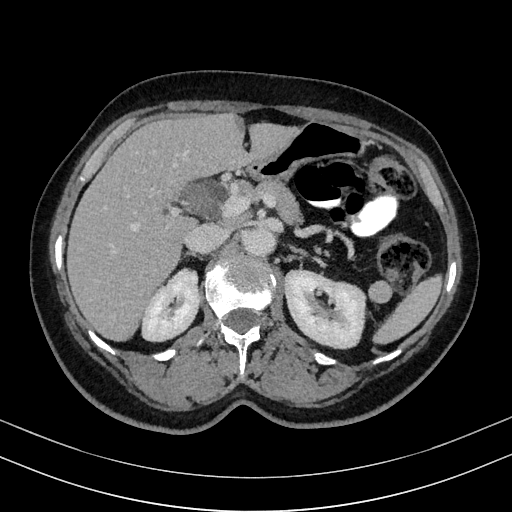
Picture 1: Contrast-enhanced CT (venous phase), axial slice, soft-tissue window (W 350, L 50).
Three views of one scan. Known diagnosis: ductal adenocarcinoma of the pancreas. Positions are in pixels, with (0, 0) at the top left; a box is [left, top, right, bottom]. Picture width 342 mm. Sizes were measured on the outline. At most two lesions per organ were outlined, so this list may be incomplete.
[{"finding": "lesion in the liver", "details": "14 × 6 mm, about 50 HU", "box": "[233, 114, 244, 132]"}]
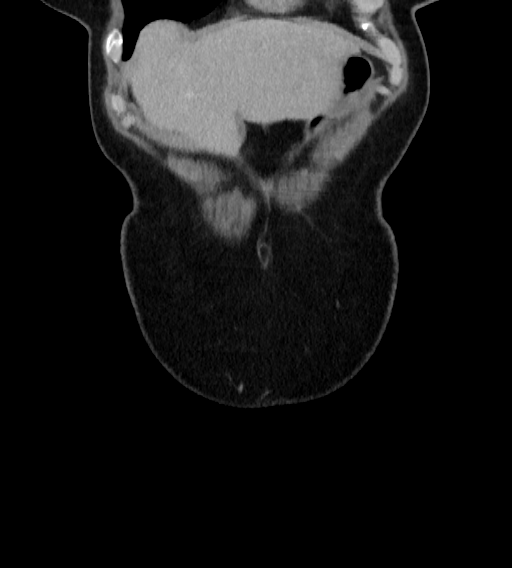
Picture 2: Contrast-enhanced CT (venous phase), coronal reformat, soft-tissue window (W 350, L 50).
[{"finding": "lesion in the liver", "details": "22 mm in long axis, mean 40 HU", "box": "[233, 110, 245, 141]"}]
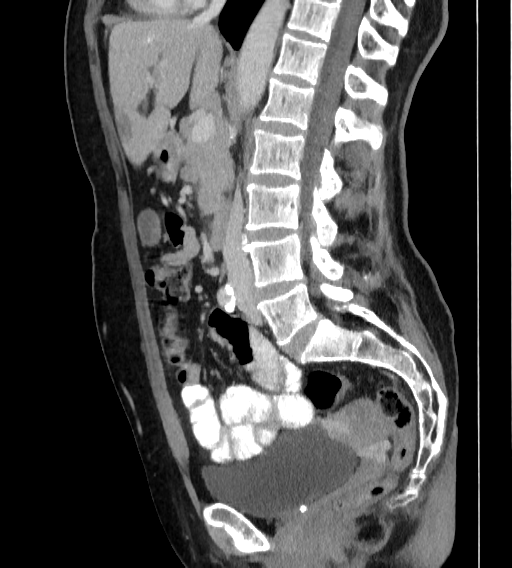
Picture 3: Sagittal reformat of a contrast-enhanced CT (venous phase), soft-tissue window (W 350, L 50).
[{"finding": "lesion in the liver", "details": "22 mm in long axis, mean 45 HU", "box": "[116, 110, 131, 141]"}]
In three dimensions the lesion in the liver is 14 × 6 × 22 mm (long axis, short axis, height), with a volume near 0.9 mL.